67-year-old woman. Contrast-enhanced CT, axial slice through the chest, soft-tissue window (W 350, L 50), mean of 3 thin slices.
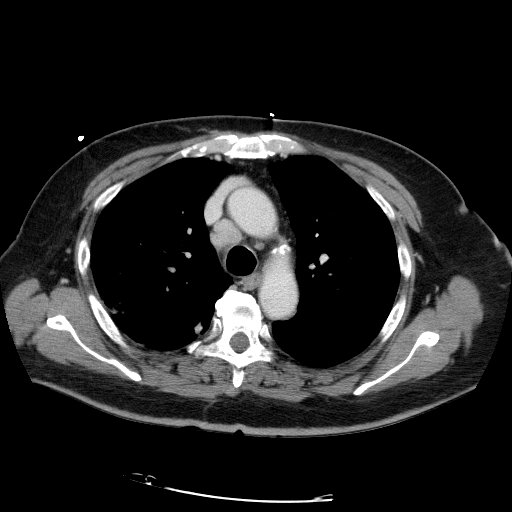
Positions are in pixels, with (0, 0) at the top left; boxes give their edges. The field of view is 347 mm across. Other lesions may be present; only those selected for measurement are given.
[{"finding": "mediastinal lymph node", "details": "22 × 18 mm, mean 110 HU", "box": "(left=210, top=218, right=241, bottom=247)"}]